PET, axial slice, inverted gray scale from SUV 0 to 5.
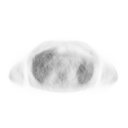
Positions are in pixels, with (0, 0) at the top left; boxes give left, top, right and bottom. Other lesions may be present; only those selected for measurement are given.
FINDINGS: Region outlined for the tumor in the tail of the pancreas: mean SUV about 2.1; <box>77 64 85 72</box>.